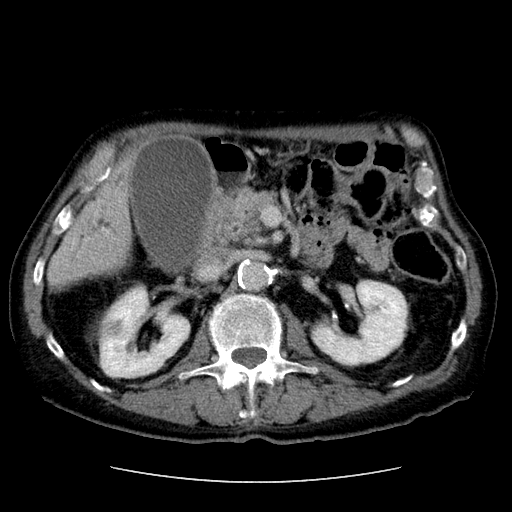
Picture 1: Contrast-enhanced CT (venous phase), axial slice, soft-tissue window (W 300, L 70).
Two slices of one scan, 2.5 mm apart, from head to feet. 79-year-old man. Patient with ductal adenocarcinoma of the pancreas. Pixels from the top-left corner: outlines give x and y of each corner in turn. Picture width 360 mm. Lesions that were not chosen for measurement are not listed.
[{"finding": "tumor in the head of the pancreas", "details": "34 × 31 mm, averaging 80 HU", "outline": "<outline>225 197 240 197 249 202 256 212 257 221 255 229 249 238 244 240 226 240 220 237 215 224 216 205</outline>"}]
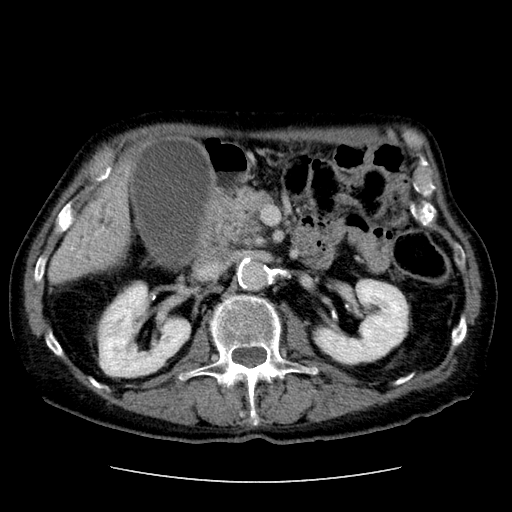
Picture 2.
[{"finding": "tumor in the head of the pancreas", "details": "35 × 32 mm, averaging 80 HU", "outline": "<outline>239 196 246 199 252 207 254 214 253 234 249 239 243 242 227 242 217 236 214 229 213 209 215 203 224 197</outline>"}]